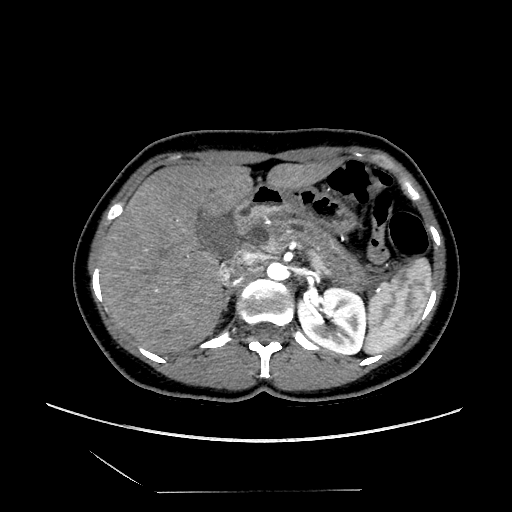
TECHNIQUE: Arterial-phase CT, axial slice, soft-tissue window (W 300, L 70).
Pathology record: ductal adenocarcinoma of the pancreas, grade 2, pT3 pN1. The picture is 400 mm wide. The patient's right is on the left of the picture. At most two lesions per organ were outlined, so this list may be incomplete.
FINDINGS: A pancreatic head mass is seen (18 mm in long axis, averaging 70 HU).